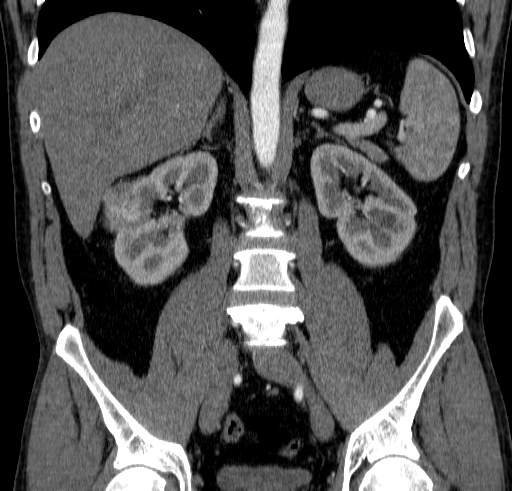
Coronal reformat of an arterial-phase CT, soft-tissue window (W 400, L 90).
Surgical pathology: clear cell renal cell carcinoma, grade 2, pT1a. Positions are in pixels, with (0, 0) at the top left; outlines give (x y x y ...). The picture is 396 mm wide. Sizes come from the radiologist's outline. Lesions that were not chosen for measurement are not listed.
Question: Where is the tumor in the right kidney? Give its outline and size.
Answer: Outline (127 179 136 185 148 204 124 223 114 234 110 234 104 228 101 204 104 192 116 180), 45 mm in long axis, about 80 HU.